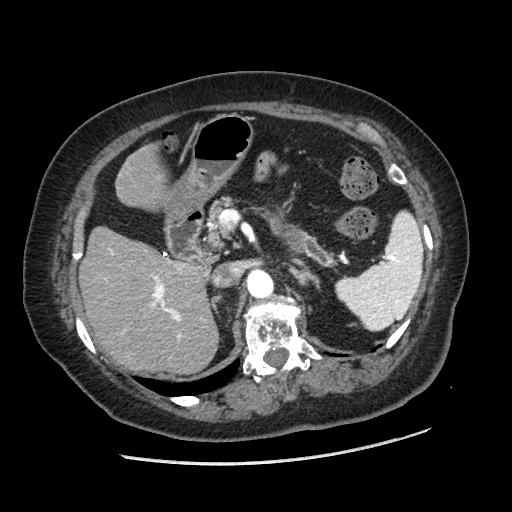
Picture 1: Contrast-enhanced CT, axial slice, soft-tissue window (W 400, L 50).
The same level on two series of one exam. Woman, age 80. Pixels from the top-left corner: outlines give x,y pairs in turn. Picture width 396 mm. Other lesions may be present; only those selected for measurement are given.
The picture shows a pancreatic mass, 3.6 cm in long axis, mean 50 HU; outline (279,215,284,224,293,225,302,231,304,237,303,251,296,251,288,246,285,240,273,233,271,221,273,216).
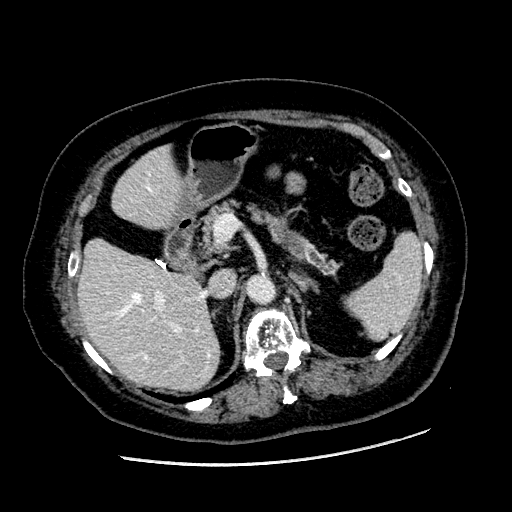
Picture 2: Axial slice of a contrast-enhanced CT (venous phase), soft-tissue window (W 300, L 70).
A pancreatic mass is seen (4.0 × 1.6 cm, averaging 60 HU); outline (270,217,275,218,302,238,304,245,302,257,299,258,287,252,273,239,268,225,268,220).
The pancreatic mass measures 50 HU on picture 1 and 60 HU on picture 2 (venous phase).